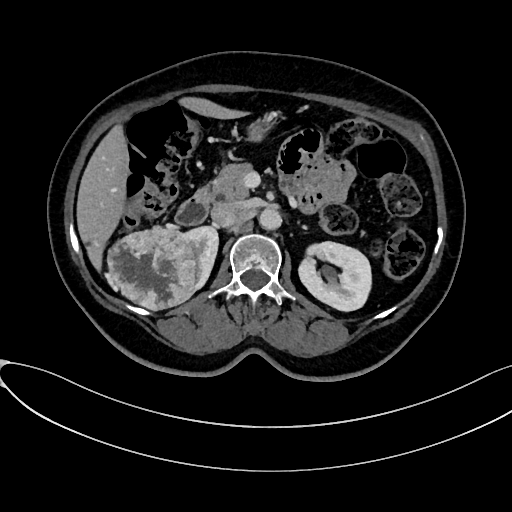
Picture 1: Axial slice of a venous-phase CT, soft-tissue window (W 450, L 110).
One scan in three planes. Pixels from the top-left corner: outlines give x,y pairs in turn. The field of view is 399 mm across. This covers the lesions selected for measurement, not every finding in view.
FINDINGS: The picture shows a tumor in the right kidney, 7.4 cm in long axis, about 110 HU; outline (178,230,189,240,194,256,194,282,190,297,178,304,154,310,123,295,108,269,107,254,111,245,138,231).
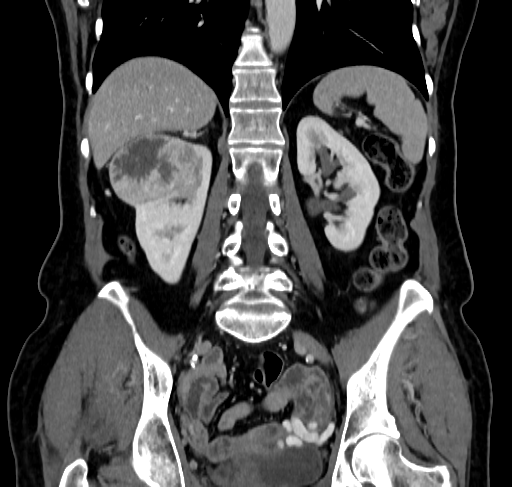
Picture 2: Venous-phase CT, coronal reformat, soft-tissue window (W 450, L 110).
FINDINGS: A tumor in the right kidney is seen (7.2 × 5.5 cm, mean 105 HU); outline (163,133,190,142,196,149,198,159,194,167,194,190,192,195,155,199,144,205,130,205,120,199,112,187,109,177,111,160,126,142,141,135).
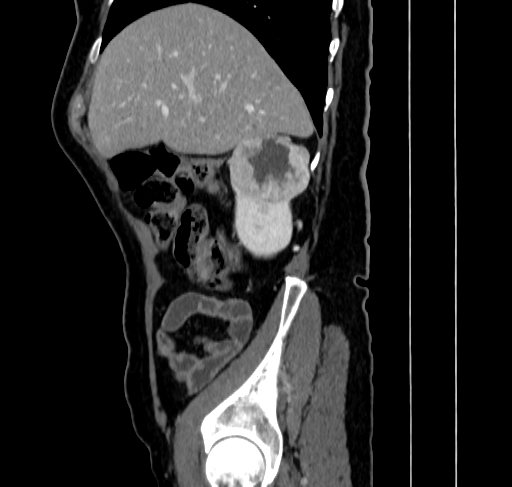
Picture 3: Venous-phase CT, sagittal reformat, soft-tissue window (W 450, L 110).
FINDINGS: The picture shows a tumor in the right kidney, 6.5 cm in long axis, mean 115 HU; outline (260,135,277,135,297,145,303,146,309,157,306,187,280,205,271,205,266,201,258,201,240,195,232,184,230,167,234,150,243,139).
Over the whole scan the tumor in the right kidney measures 7.4 × 6.6 × 6.0 cm (long axis, short axis, height), about 130 mL.
IMPRESSION: Pathology of the tumor in the right kidney: renal cell carcinoma of the clear cell type.